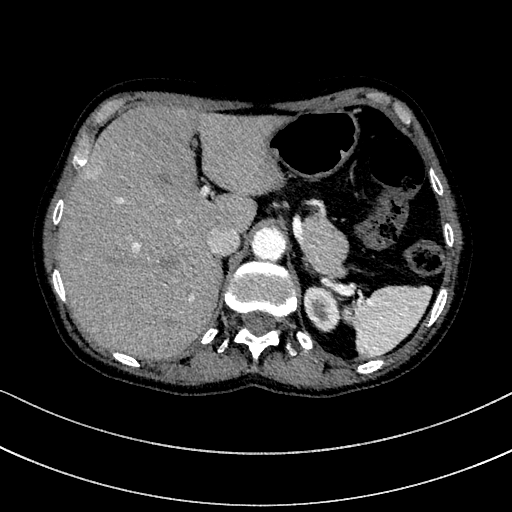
Axial slice of a contrast-enhanced CT, soft-tissue window (W 300, L 70).
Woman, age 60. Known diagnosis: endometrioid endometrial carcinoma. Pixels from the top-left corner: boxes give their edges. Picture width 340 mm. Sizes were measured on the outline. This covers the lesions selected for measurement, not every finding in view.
- Hepatic lesion: 12 × 10 mm; box (left=84, top=165, right=100, bottom=179)